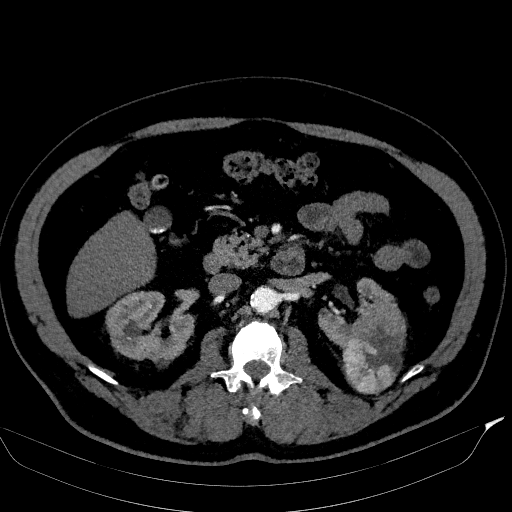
Picture 1: Contrast-enhanced CT (arterial phase), axial slice, soft-tissue window (W 300, L 70).
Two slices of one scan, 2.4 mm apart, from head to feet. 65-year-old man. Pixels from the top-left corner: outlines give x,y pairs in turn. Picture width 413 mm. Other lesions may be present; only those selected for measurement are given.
FINDINGS: Left renal mass: 79 × 50 mm, averaging 50 HU; outline (387,298,397,305,404,320,405,339,401,349,401,368,396,379,388,387,372,393,362,392,349,383,345,374,344,337,348,329,372,301).
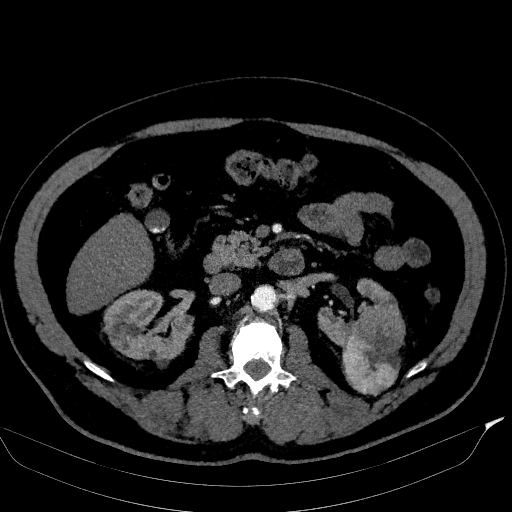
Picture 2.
FINDINGS: Left renal mass: 78 mm in long axis, averaging 55 HU; outline (377,300,390,300,398,307,404,324,403,341,398,353,400,370,395,381,383,391,362,392,349,383,343,369,345,338,368,305).
IMPRESSION: Tissue diagnosis of the left renal mass: renal cell carcinoma of the clear cell type.